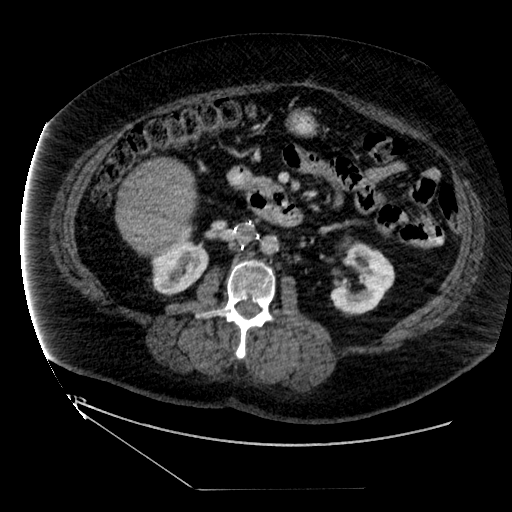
Picture 1: Axial slice of a contrast-enhanced CT, soft-tissue window (W 400, L 90).
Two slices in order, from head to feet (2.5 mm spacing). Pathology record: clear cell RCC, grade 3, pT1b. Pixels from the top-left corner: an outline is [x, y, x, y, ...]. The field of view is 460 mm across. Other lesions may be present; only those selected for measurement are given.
The picture shows the outer part of the mass in the left kidney, 2.2 × 1.2 cm; outline [344, 235, 351, 235, 353, 237, 353, 240, 349, 250, 346, 253, 342, 254, 335, 254, 335, 248, 338, 240].
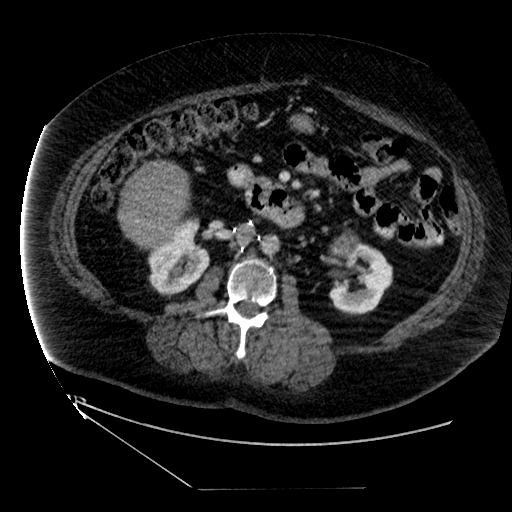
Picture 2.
The picture shows a mass in the left kidney, 3.7 × 2.1 cm, averaging 55 HU; outline [349, 230, 357, 233, 359, 240, 352, 254, 342, 265, 335, 265, 327, 262, 325, 258, 328, 249, 332, 242, 339, 234].